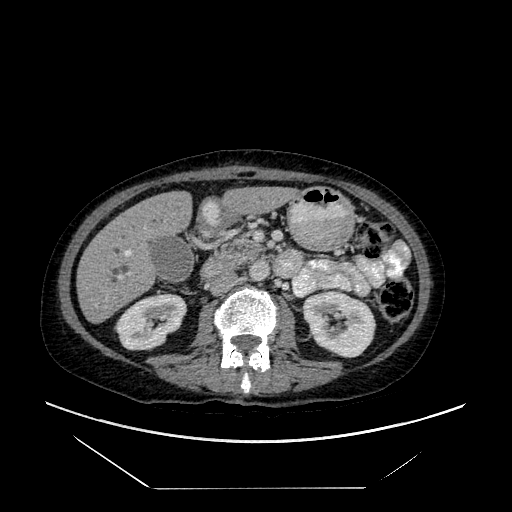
Picture 1: Axial slice of a venous-phase CT, soft-tissue window (W 360, L 60).
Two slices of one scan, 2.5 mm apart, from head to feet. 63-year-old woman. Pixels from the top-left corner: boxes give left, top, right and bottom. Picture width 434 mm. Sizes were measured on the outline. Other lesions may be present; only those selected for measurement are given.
Selected for measurement: The picture shows a mass in the pancreas, 3.4 cm in long axis, averaging 70 HU; <box>221 239 259 266</box>.
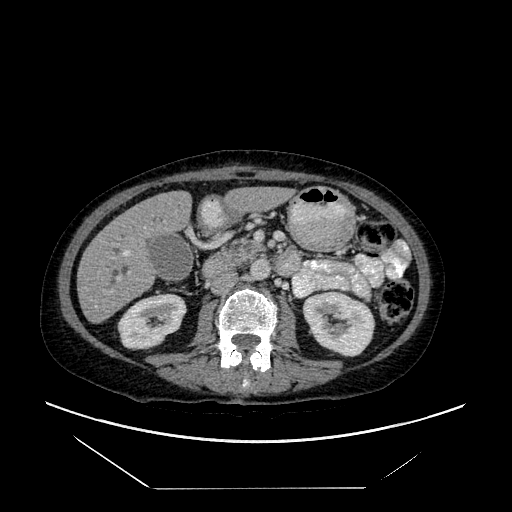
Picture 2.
A mass in the pancreas is seen (3.3 cm in long axis, mean 65 HU); <box>224 241 260 262</box>.